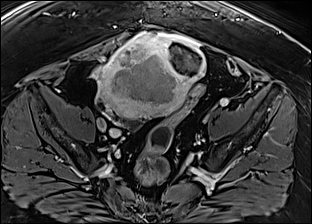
Picture 1: Post-contrast fat-suppressed T1-weighted MRI, axial slice.
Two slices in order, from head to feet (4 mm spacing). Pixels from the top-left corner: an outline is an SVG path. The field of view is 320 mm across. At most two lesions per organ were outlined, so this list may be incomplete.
FINDINGS: The uterus (wall and tumor together) is seen (12.3 × 8.7 cm); outline M147 31L162 32L186 39L196 45L204 56L205 70L190 86L182 103L173 111L146 120L135 130H129L111 123L97 108L95 97L102 66L136 35Z.
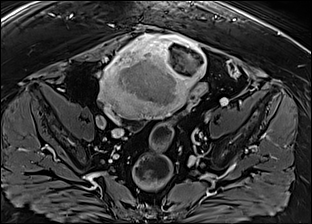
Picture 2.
FINDINGS: The uterus (wall and tumor together) is seen (12.1 × 8.6 cm); outline M145 33L169 34L198 46L205 57V70L190 88L183 104L170 115L147 121L138 130L132 131L115 124L99 107L97 98L103 69L137 37Z.
IMPRESSION: Pathology of the tumor in the uterus: endometrioid endometrial carcinoma.